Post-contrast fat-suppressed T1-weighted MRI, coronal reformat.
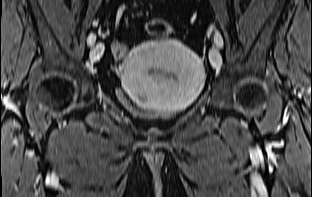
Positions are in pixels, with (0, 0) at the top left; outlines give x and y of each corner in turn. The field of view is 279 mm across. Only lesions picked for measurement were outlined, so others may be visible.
- Tumor-bearing uterus: 8.0 × 6.6 cm; <outline>178 38 196 52 205 69 204 83 194 102 181 111 141 109 133 102 116 75 133 47 144 40</outline>